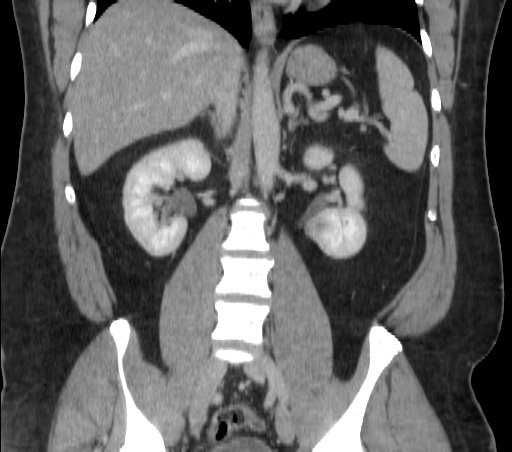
Coronal reformat of a contrast-enhanced CT, soft-tissue window.
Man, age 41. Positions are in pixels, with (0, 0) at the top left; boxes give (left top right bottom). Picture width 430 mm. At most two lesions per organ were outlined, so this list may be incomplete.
- Mass in the left kidney: 2.0 × 1.7 cm; box (305 217 328 237)
Tissue diagnosis of the mass in the left kidney: clear cell renal cell carcinoma.